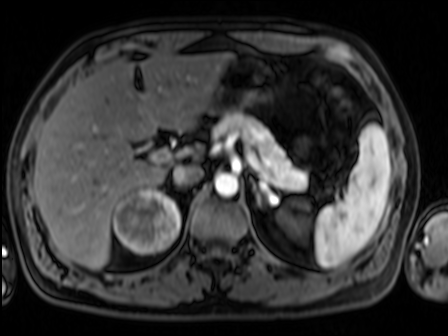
Picture 1: Post-contrast fat-suppressed T1-weighted MRI, axial slice.
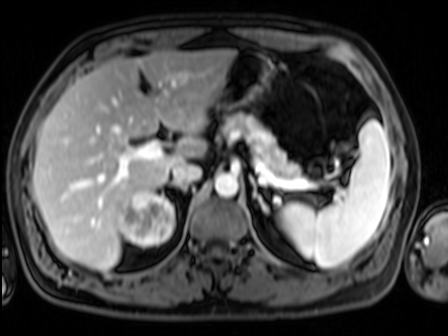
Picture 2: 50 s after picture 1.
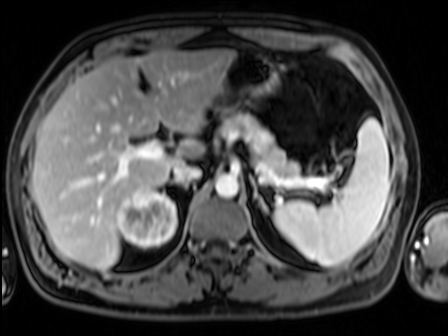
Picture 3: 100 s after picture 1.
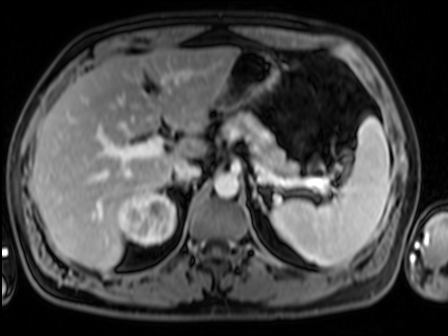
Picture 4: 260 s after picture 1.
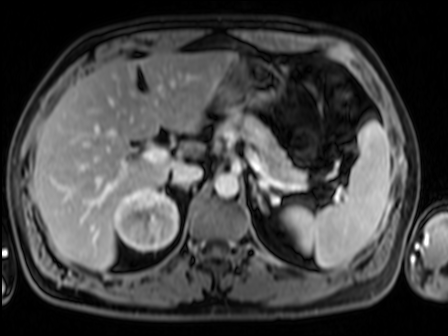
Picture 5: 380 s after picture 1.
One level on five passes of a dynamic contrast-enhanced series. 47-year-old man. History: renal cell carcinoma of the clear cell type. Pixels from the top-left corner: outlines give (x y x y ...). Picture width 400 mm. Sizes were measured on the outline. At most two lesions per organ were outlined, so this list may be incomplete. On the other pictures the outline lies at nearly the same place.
[{"finding": "mass in the right kidney", "details": "5.9 × 5.6 cm", "outline": "(144 188 171 199 178 213 178 225 173 239 162 247 151 250 139 250 121 240 114 224 114 211 118 202 132 192)"}]
Compared with picture 1, the mass in the right kidney has a signal of 1.5× on picture 2, 1.5× on picture 3, 1.4× on picture 4 and 1.4× on picture 5.